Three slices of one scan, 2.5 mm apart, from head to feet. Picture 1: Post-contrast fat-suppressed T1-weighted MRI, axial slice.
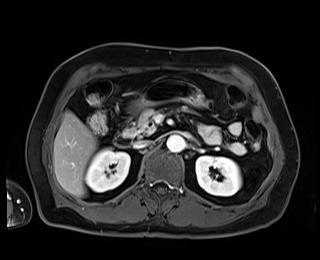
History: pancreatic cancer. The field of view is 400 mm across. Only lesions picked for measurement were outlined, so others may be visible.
A pancreatic mass is seen (1.1 cm in long axis).
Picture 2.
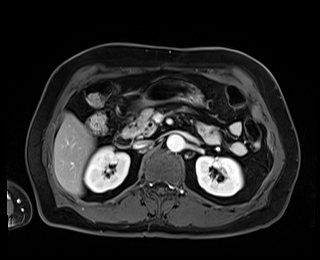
A pancreatic mass is seen (1.1 × 0.8 cm).
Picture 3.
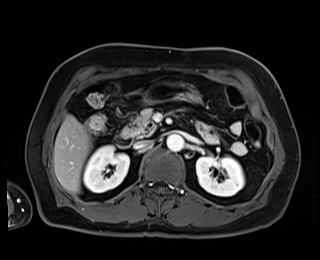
A pancreatic mass is seen (1.1 × 0.6 cm).